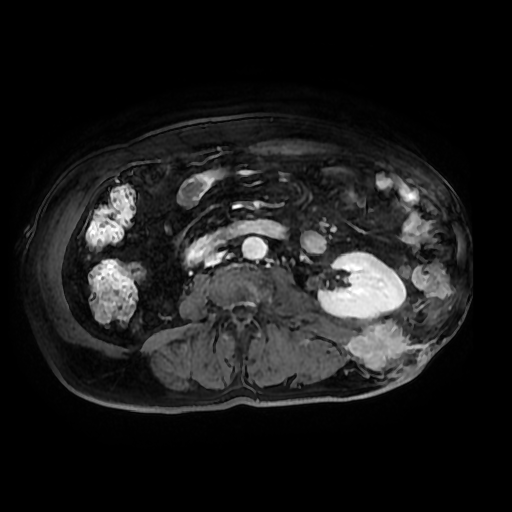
Post-contrast fat-suppressed T1-weighted MRI, axial slice.
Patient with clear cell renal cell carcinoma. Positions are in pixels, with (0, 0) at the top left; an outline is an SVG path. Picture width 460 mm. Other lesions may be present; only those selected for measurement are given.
The outer part of the left renal mass is seen (1.2 cm in long axis); outline M351 274H358H360L361 279L360 281L354 283L350 282L348 278Z. Mass in the posterior abdominal wall: 5.1 × 4.1 cm; outline M379 325H388L392 336L401 338L404 345L402 351L395 357L386 358L385 364L378 370L366 367L363 360L349 350L348 343L351 338L365 334Z.